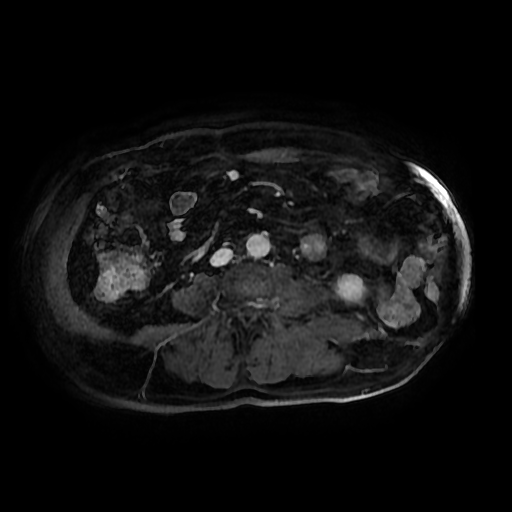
Picture 1: Axial slice of a post-contrast fat-suppressed T1-weighted MRI.
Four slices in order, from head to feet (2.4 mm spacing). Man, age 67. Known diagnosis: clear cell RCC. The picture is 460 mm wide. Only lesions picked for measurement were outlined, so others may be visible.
- Mass in the left kidney: 29 mm in long axis
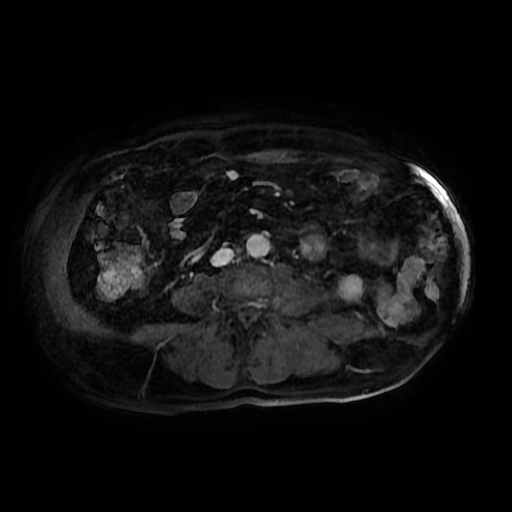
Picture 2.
- Mass in the left kidney: 25 mm in long axis
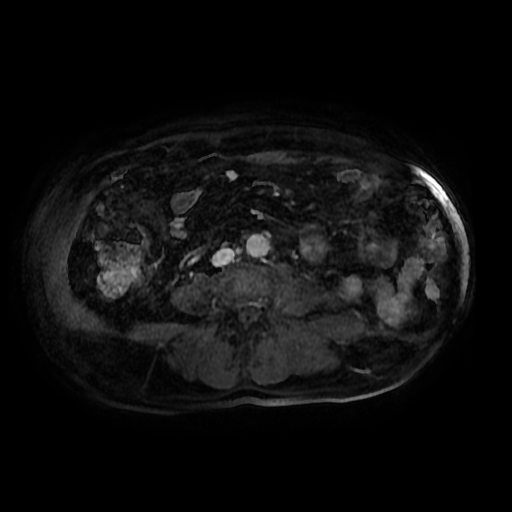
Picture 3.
- Outer part of the mass in the left kidney: 20 × 16 mm
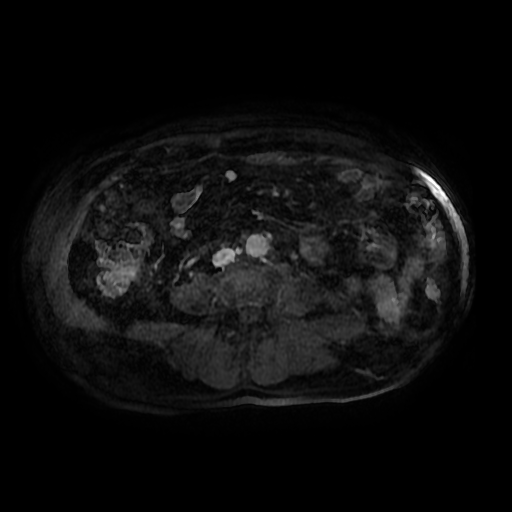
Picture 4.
- Edge of the mass in the left kidney: 15 × 12 mm